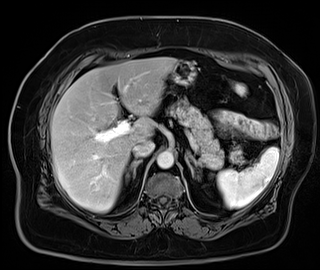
Picture 1: Axial slice of a post-contrast fat-suppressed T1-weighted MRI. 400 mm wide.
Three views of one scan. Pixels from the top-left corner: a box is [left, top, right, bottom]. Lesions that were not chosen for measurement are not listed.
- Lesion in the left adrenal gland: 19 mm in long axis; box [192, 168, 201, 181]
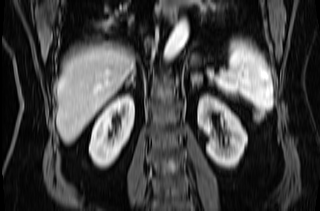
Picture 2: Post-contrast fat-suppressed T1-weighted MRI, coronal reformat. 400 mm wide.
- Lesion in the left adrenal gland: 22 × 18 mm; box [190, 72, 202, 85]
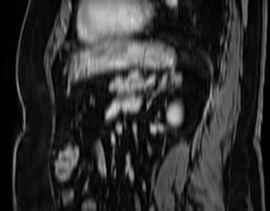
Picture 3: Post-contrast fat-suppressed T1-weighted MRI, sagittal reformat. 338 mm wide.
- Lesion in the left adrenal gland: 23 mm in long axis; box [169, 72, 182, 85]
Whole lesion in the left adrenal gland: 19 × 14 × 18 mm (long axis, short axis, height); volume about 2.8 mL.